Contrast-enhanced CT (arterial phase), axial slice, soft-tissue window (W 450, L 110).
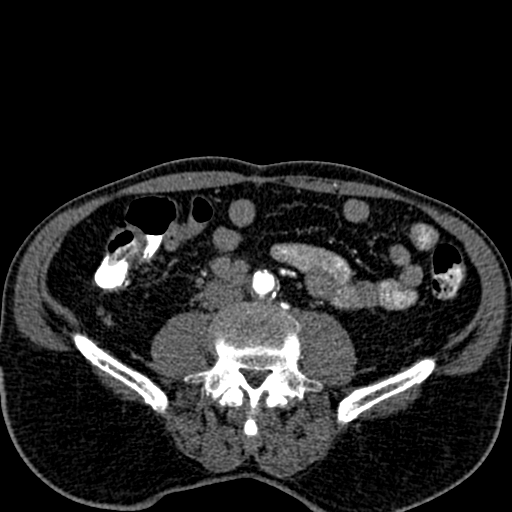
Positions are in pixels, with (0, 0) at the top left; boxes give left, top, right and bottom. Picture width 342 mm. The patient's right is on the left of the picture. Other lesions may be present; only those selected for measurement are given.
A para-aortic lymph node is seen (25 × 17 mm, about 75 HU); <box>211 255 247 283</box>.